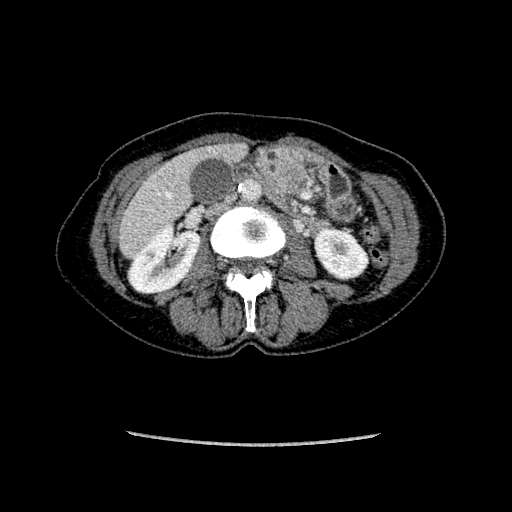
Contrast-enhanced CT, axial slice, soft-tissue window (W 300, L 70).
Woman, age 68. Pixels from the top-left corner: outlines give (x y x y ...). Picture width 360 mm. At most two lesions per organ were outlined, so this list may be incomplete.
The picture shows a mass in the pancreas, 33 × 28 mm, mean 100 HU; outline (277 158 291 158 304 167 305 176 285 197 279 200 271 199 266 194 261 182 262 166 267 161).
The mass in the pancreas proved to be ductal adenocarcinoma of the pancreas.